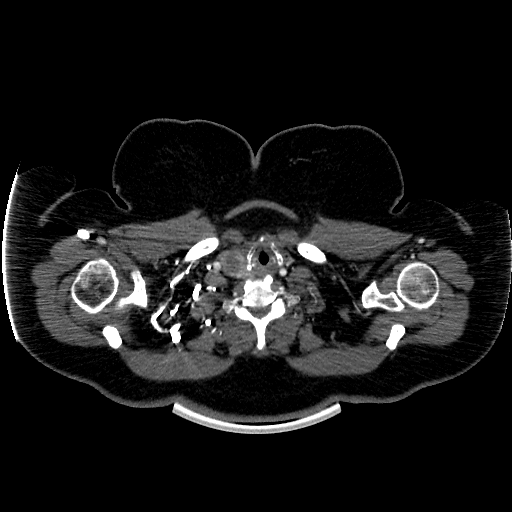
Picture 1: Arterial-phase CT, axial slice, soft-tissue window, mean of 3 thin slices.
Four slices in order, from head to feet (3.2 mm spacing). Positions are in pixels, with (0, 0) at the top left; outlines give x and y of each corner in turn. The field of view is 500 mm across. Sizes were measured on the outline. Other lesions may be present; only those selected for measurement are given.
[{"finding": "mass in the thyroid", "details": "37 × 27 mm", "outline": "<outline>230 249 243 251 245 257 245 268 251 272 251 275 248 277 234 277 224 272 220 259 221 252</outline>"}]
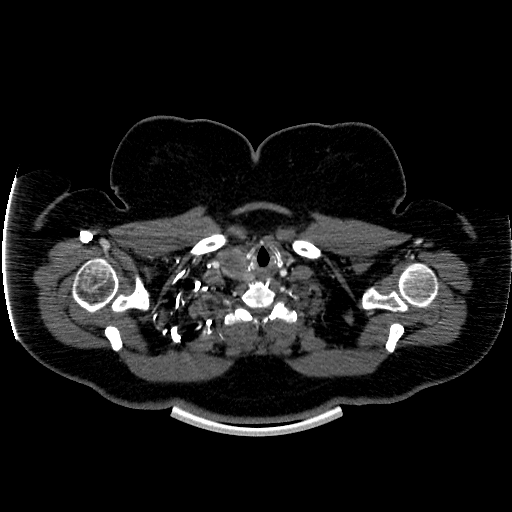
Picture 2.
[{"finding": "mass in the thyroid", "details": "41 mm in long axis", "outline": "<outline>229 247 239 247 245 254 245 267 252 273 252 278 237 279 225 275 221 270 219 252</outline>"}]
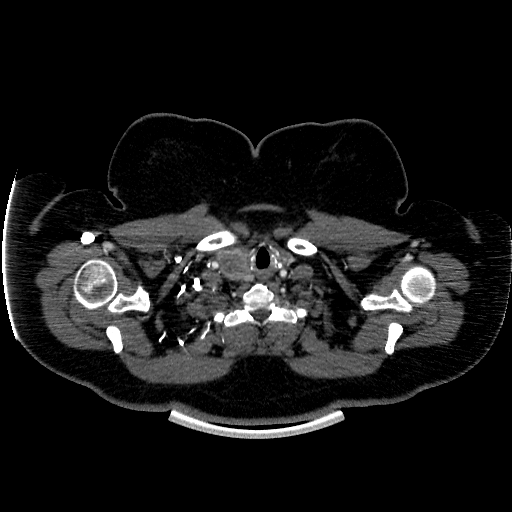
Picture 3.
[{"finding": "mass in the thyroid", "details": "44 mm in long axis", "outline": "<outline>227 247 241 247 246 249 249 253 249 267 254 274 254 279 251 280 236 280 222 275 219 269 217 259 217 253 221 249</outline>"}]
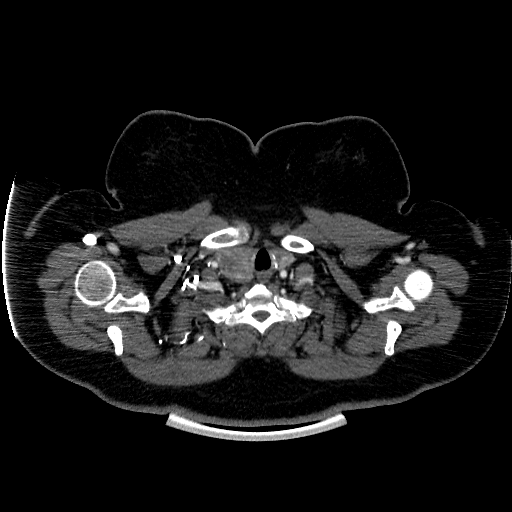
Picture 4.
[{"finding": "mass in the thyroid", "details": "42 × 38 mm", "outline": "<outline>236 246 252 247 254 252 252 256 253 273 251 278 243 281 234 281 225 278 221 273 215 258 219 249</outline>"}]